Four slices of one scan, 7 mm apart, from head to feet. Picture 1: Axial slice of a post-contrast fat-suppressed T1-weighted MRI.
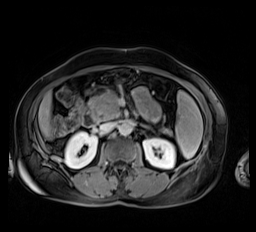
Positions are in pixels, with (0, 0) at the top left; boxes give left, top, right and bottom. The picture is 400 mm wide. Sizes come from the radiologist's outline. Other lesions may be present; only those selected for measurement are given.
FINDINGS: A mass in the pancreas is seen (48 mm in long axis); <box>93 91 120 120</box>.
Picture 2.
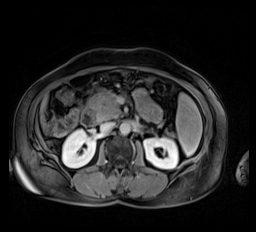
FINDINGS: Mass in the pancreas: 55 × 51 mm; <box>89 91 121 122</box>.
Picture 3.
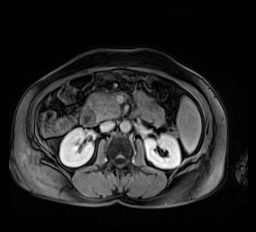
FINDINGS: The picture shows a mass in the pancreas, 55 × 42 mm; <box>88 93 119 120</box>.
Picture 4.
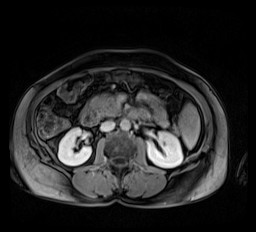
FINDINGS: The picture shows a mass in the pancreas, 54 × 36 mm; <box>90 95 120 116</box>.